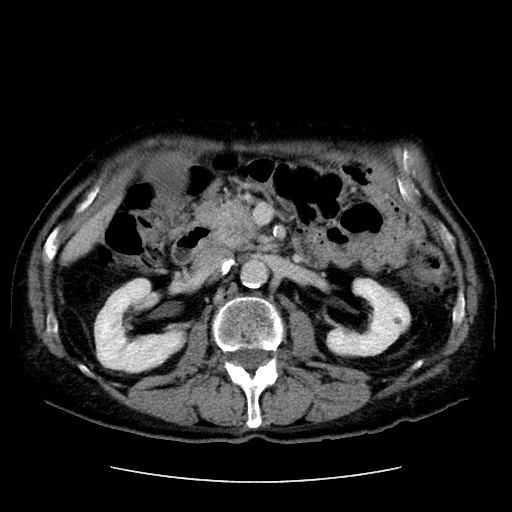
Venous-phase CT, axial slice, soft-tissue window (W 300, L 70).
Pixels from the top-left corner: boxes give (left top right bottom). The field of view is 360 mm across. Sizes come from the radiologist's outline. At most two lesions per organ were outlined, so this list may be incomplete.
- Tumor in the head of the pancreas: 3.4 cm in long axis, about 90 HU; box (210 202 255 246)
The tumor in the head of the pancreas proved to be ductal adenocarcinoma of the pancreas.